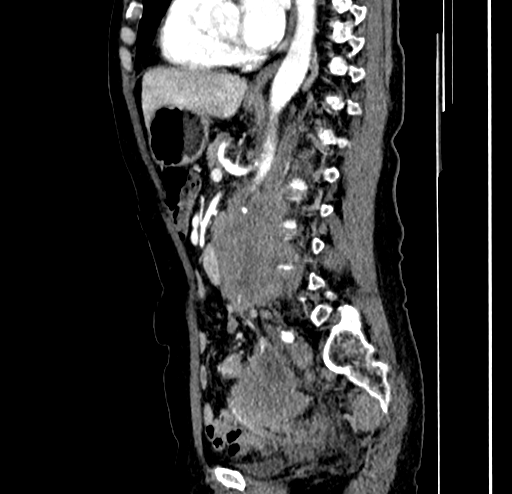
Sagittal reformat of a contrast-enhanced CT, soft-tissue window (W 300, L 70).
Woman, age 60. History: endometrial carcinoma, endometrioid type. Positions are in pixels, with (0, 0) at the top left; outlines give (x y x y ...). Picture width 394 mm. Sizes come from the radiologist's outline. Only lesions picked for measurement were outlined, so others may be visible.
The picture shows a retroperitoneal mass, 102 × 68 mm, about 60 HU; outline (268 182 280 182 280 198 286 206 276 220 281 230 273 235 293 241 285 243 298 254 278 265 278 276 271 282 280 290 274 299 264 304 234 305 222 295 223 274 212 243 215 233 212 228 217 226 215 220 226 214 229 204 241 203 237 199 244 191 260 188). The picture shows a mass in the pelvis, 68 × 48 mm, mean 55 HU; outline (257 336 266 337 279 349 295 373 298 381 297 390 309 396 307 405 299 413 255 413 248 401 235 392 238 384 236 383 238 382 237 370 251 366 254 361 251 359).